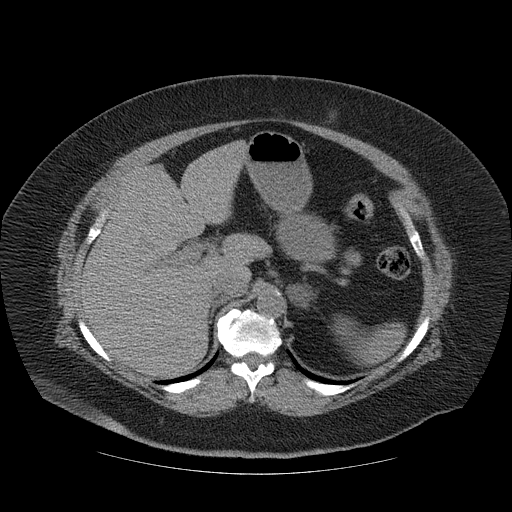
Picture 1: CT, axial slice, soft-tissue window (W 400, L 40).
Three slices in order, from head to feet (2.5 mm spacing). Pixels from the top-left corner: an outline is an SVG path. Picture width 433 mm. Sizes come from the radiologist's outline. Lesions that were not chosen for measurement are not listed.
[{"finding": "left adrenal lesion", "details": "24 × 20 mm", "outline": "M291 284L309 285L312 291L311 298L307 304L303 306L295 305L286 294V286Z"}]
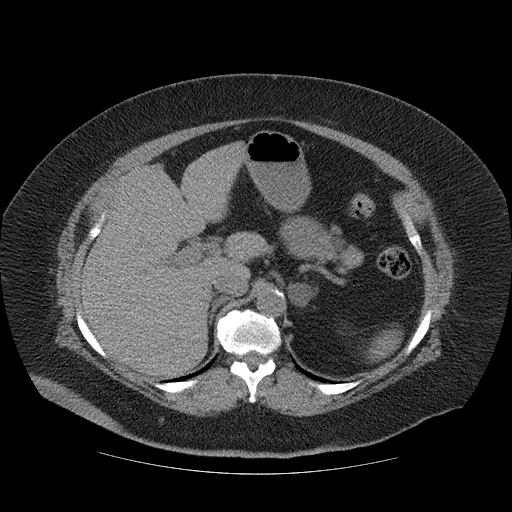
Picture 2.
[{"finding": "left adrenal lesion", "details": "23 mm in long axis", "outline": "M303 282L311 287L313 294L304 305H296L289 300L287 288L289 283Z"}]
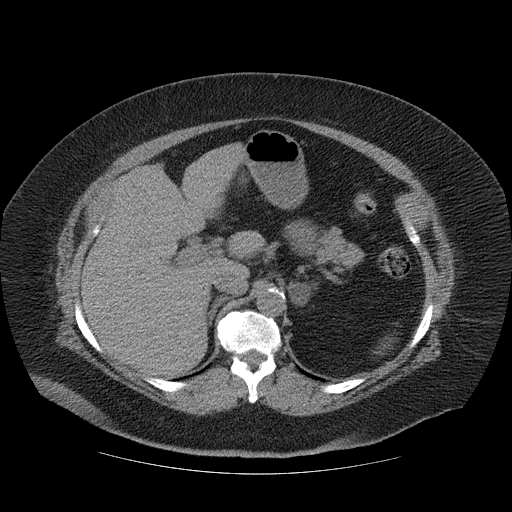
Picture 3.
[{"finding": "left adrenal lesion", "details": "22 mm in long axis", "outline": "M295 281L304 282L309 284L311 288V292L304 304L302 305H295L289 297L288 292L289 285L290 283Z"}]